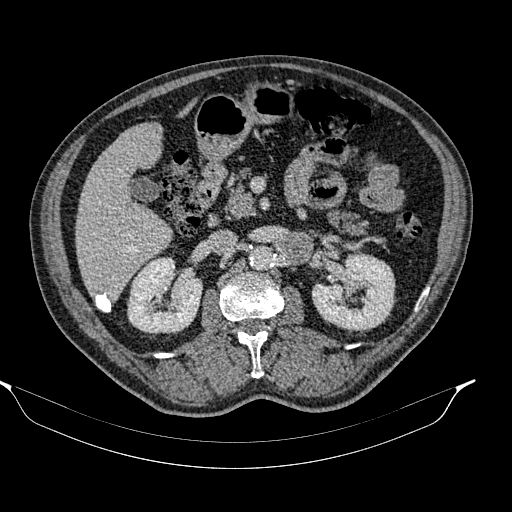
Venous-phase CT, axial slice, soft-tissue window.
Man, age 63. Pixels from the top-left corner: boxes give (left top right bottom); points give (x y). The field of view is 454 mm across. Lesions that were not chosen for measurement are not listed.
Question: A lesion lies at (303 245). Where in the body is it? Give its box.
Answer: Retroperitoneal lymph node, 3.4 × 2.7 cm; box (275 231 312 261).